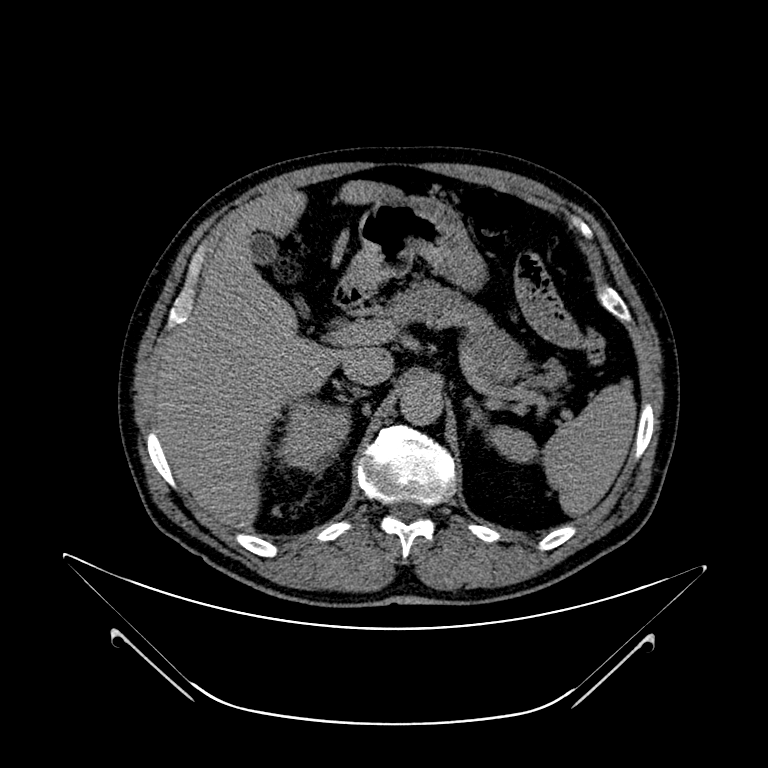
Picture 1: Axial slice of a contrast-enhanced CT (delayed phase), soft-tissue window (W 300, L 70), mean of 3 thin slices.
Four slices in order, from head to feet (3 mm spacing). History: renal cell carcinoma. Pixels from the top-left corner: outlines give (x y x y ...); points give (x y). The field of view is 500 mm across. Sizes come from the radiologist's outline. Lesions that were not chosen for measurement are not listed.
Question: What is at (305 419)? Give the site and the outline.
Answer: Outer part of the outlined region in the right kidney, 5.4 × 4.4 cm; outline (314 400 341 407 350 417 349 434 326 467 317 471 291 466 278 456 277 449 285 436 291 408 298 401).
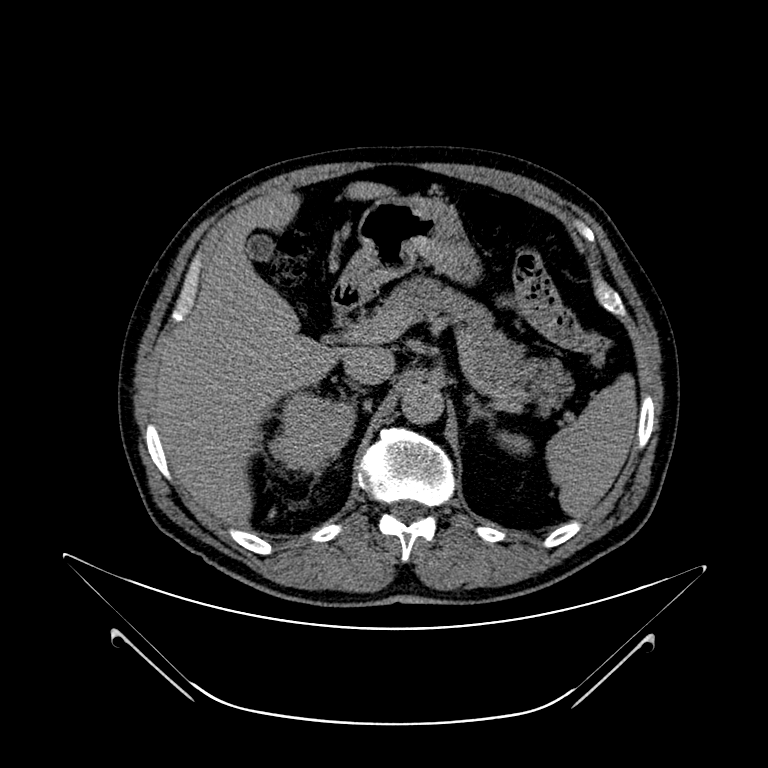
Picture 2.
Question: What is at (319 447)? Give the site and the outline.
Answer: Outer part of the outlined region in the right kidney, 6.2 × 5.1 cm; outline (298 393 346 401 354 411 352 430 348 440 333 462 319 471 308 473 291 470 277 461 270 451 271 443 282 427 285 406 292 395).
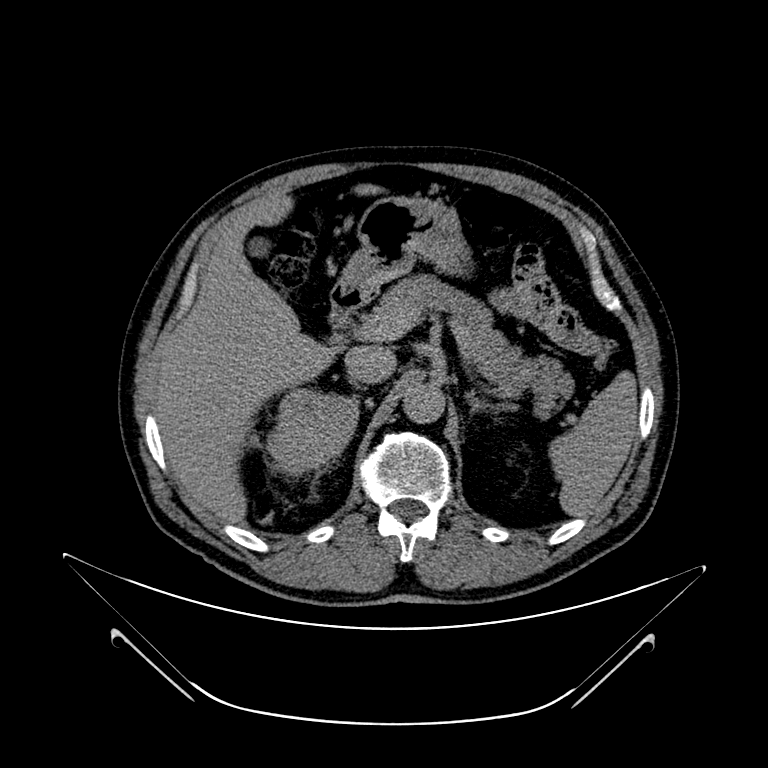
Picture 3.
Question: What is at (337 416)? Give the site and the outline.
Answer: Edge of the outlined region in the right kidney, 6.8 × 5.3 cm; outline (308 388 354 399 358 405 358 416 354 431 342 454 332 465 306 477 290 477 278 470 268 452 267 439 273 428 280 405 290 391).
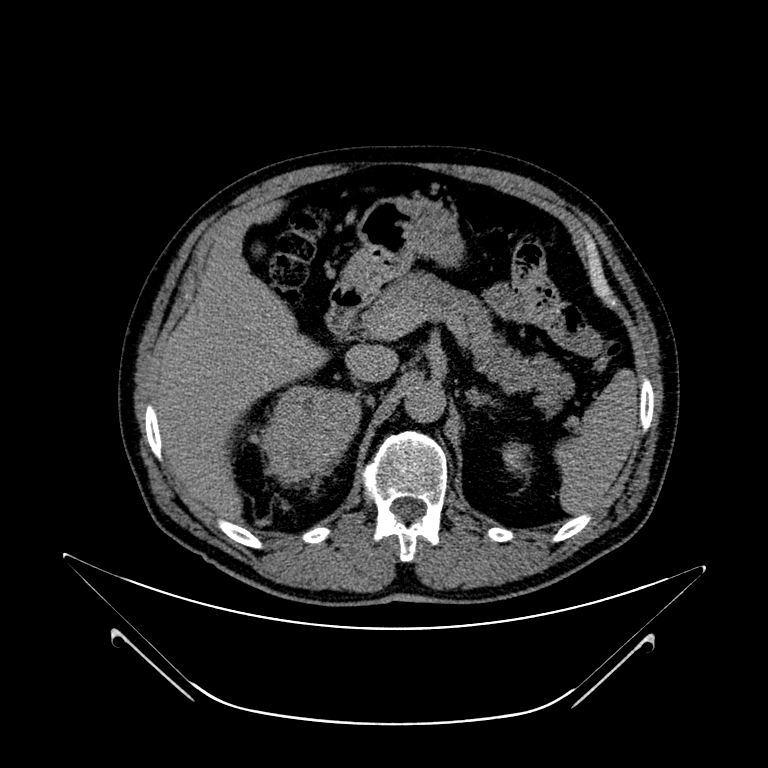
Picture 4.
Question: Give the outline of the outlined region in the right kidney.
Answer: Outline (300 386 314 386 325 390 342 390 357 397 361 404 361 425 342 461 334 471 322 479 300 487 289 487 268 473 267 458 260 444 260 435 284 394), 7.6 × 5.8 cm, averaging 55 HU.